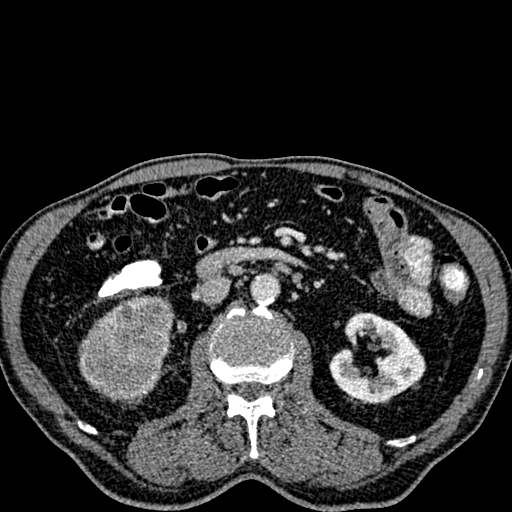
TECHNIQUE: Venous-phase CT, axial slice, soft-tissue window.
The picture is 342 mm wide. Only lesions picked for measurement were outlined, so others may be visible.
FINDINGS: The picture shows the outlined region in the right kidney, 7.6 × 5.7 cm.
IMPRESSION: The tumor in the right kidney proved to be clear cell renal cell carcinoma.